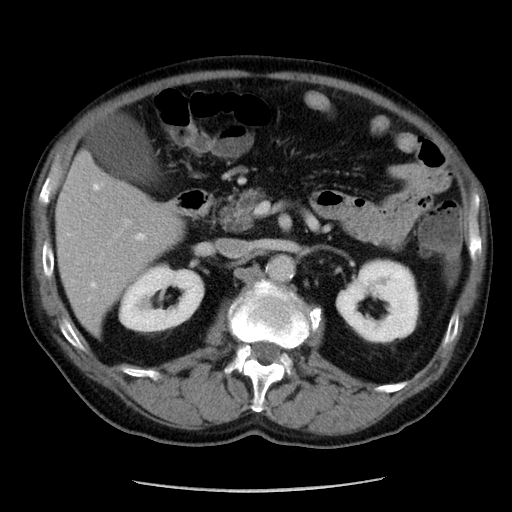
TECHNIQUE: Axial slice of a contrast-enhanced CT (venous phase), soft-tissue window.
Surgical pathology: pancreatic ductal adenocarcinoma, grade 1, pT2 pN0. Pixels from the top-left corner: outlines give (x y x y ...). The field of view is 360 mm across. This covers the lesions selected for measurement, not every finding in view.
FINDINGS: Pancreatic mass: 2.6 cm in long axis; outline (236 204 249 208 251 211 253 226 244 230 226 230 222 226 220 212 223 208).